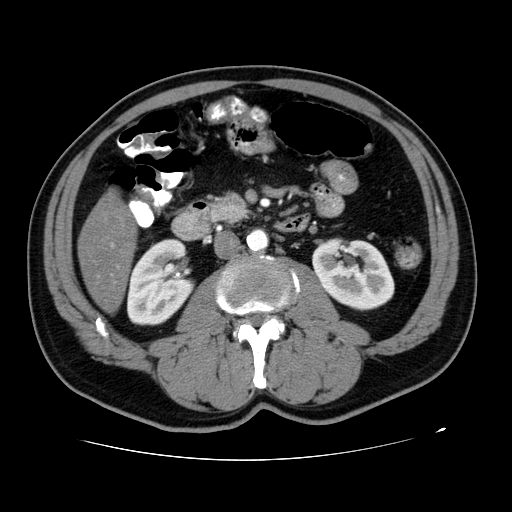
Picture 1: Axial slice of a contrast-enhanced CT, soft-tissue window (W 350, L 50).
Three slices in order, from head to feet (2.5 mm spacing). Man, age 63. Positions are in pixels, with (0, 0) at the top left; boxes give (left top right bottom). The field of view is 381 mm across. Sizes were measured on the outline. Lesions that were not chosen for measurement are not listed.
FINDINGS: A tumor in the head of the pancreas is seen (16 × 9 mm, mean 75 HU); box (222 193 243 206).
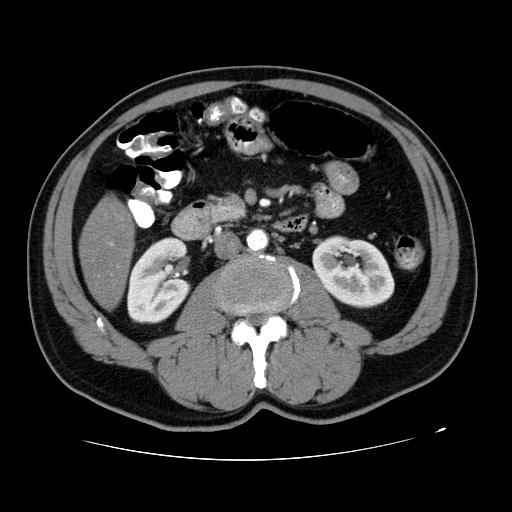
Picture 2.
FINDINGS: A tumor in the head of the pancreas is seen (15 mm in long axis, averaging 70 HU); box (223 195 242 207).
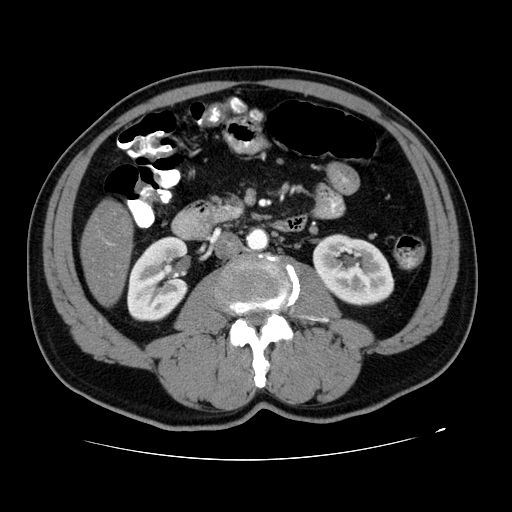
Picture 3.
FINDINGS: The outer part of the tumor in the head of the pancreas is seen (13 × 7 mm); box (226 196 242 206).
IMPRESSION: The tumor in the head of the pancreas proved to be ductal adenocarcinoma of the pancreas.